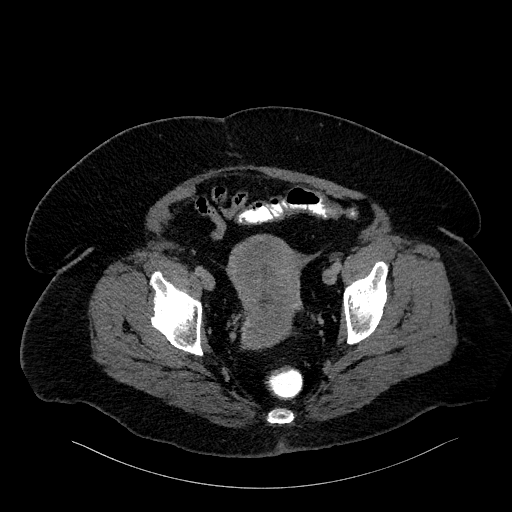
Picture 1: CT, axial slice, soft-tissue window (W 400, L 90).
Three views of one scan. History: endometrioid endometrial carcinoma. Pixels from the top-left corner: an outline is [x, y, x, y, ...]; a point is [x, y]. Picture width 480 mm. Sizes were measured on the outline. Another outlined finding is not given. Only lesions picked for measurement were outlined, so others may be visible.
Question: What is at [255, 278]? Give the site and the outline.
Answer: Uterus with the tumor inside it, 110 × 70 mm, mean 60 HU; outline [264, 234, 283, 240, 298, 258, 300, 303, 292, 318, 290, 333, 285, 339, 266, 349, 246, 349, 241, 344, 246, 311, 228, 275, 227, 265, 233, 248, 239, 241].
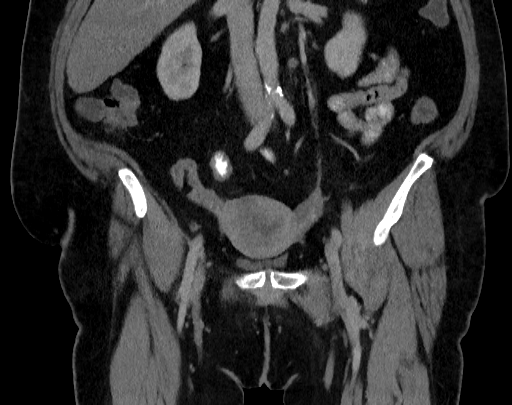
Picture 2: CT, coronal reformat, soft-tissue window (W 400, L 90).
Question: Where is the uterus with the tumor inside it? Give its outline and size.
Answer: Outline [244, 195, 266, 195, 283, 203, 302, 222, 307, 223, 303, 224, 303, 234, 279, 254, 271, 258, 254, 258, 241, 254, 234, 247, 218, 221, 220, 213, 226, 212, 226, 203, 229, 200], 84 × 60 mm, about 60 HU.
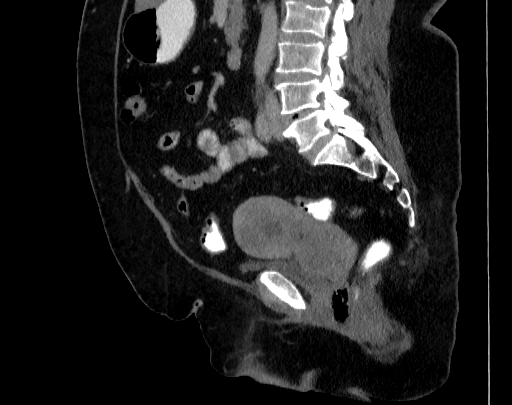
Picture 3: Sagittal reformat of a CT, soft-tissue window (W 400, L 90).
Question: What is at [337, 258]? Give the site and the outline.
Answer: Uterus with the tumor inside it, 124 × 62 mm, averaging 55 HU; outline [274, 195, 302, 210, 313, 220, 340, 227, 356, 245, 348, 276, 320, 276, 304, 270, 297, 260, 273, 260, 248, 255, 236, 243, 232, 228, 236, 207, 251, 197].
Whole uterus with the tumor inside it: 114 × 70 × 76 mm (long axis, short axis, height); volume about 270 mL.